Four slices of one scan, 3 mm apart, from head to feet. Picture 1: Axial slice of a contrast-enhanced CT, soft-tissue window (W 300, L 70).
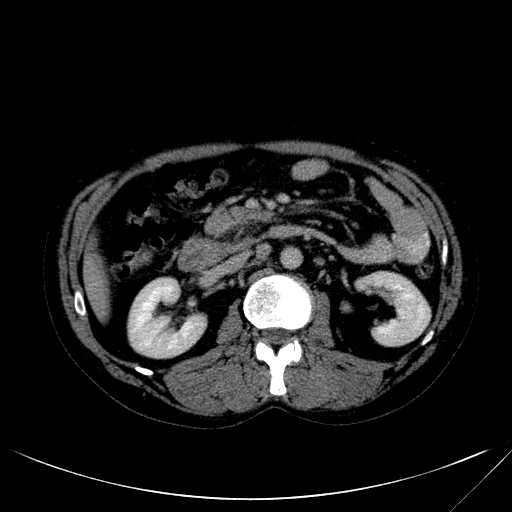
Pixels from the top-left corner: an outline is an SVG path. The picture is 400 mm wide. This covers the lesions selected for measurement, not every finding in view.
[{"finding": "retroperitoneal lymph node", "details": "1.2 cm in short axis", "outline": "M261 243H267L270 245L269 257L261 259L257 258L256 251L258 245Z"}]
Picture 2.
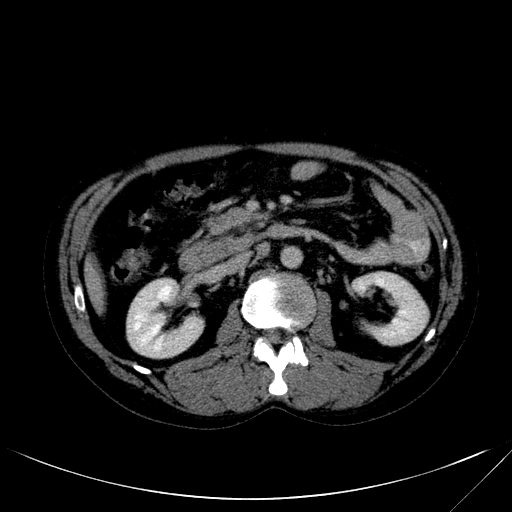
[{"finding": "retroperitoneal lymph node", "details": "1.7 × 1.0 cm", "outline": "M263 242L268 243L269 250L268 254L264 257L255 260L256 252L259 244Z"}]
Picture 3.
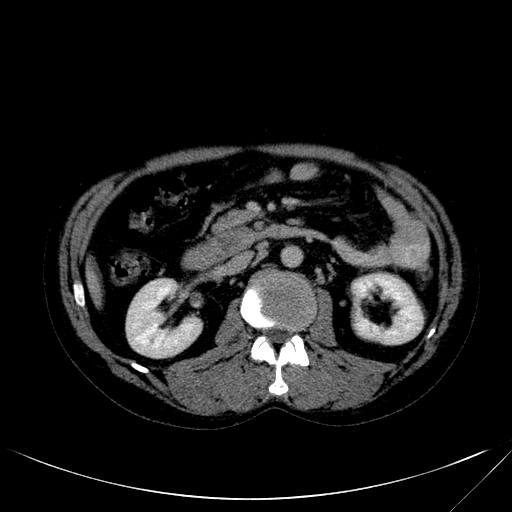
[{"finding": "retroperitoneal lymph node", "details": "2.3 × 0.9 cm", "outline": "M264 240L266 241L269 246L268 255L254 265H251L256 258L261 242Z"}]
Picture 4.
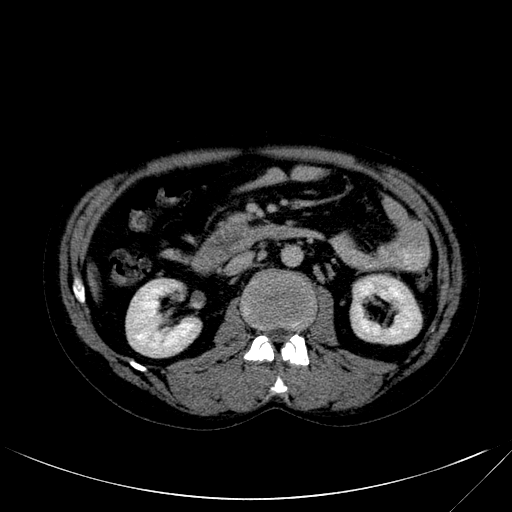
[{"finding": "outer part of the retroperitoneal lymph node", "details": "1.2 × 0.8 cm", "outline": "M265 249L267 255L262 262H259L257 260L256 255L260 250Z"}]